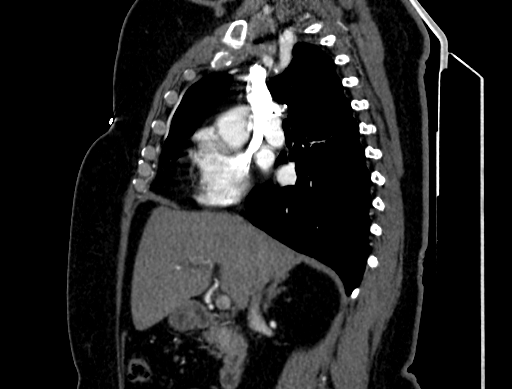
Sagittal reformat of an arterial-phase CT, soft-tissue window (W 400, L 90).
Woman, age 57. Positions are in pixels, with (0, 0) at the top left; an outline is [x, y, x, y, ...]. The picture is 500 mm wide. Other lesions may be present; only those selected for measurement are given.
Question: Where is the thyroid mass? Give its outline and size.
Answer: Outline [258, 13, 270, 16, 275, 24, 274, 35, 269, 36, 274, 40, 275, 48, 271, 53, 253, 54, 248, 53, 245, 48, 248, 21, 251, 16], 4.2 cm in long axis, averaging 25 HU.